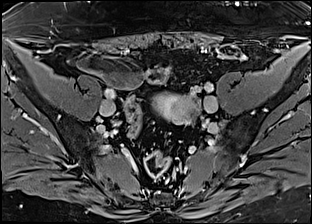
Picture 1: Axial slice of a post-contrast fat-suppressed T1-weighted MRI.
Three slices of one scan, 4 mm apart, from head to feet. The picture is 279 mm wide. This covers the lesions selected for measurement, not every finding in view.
- Outer part of the uterus: 3.0 cm in long axis
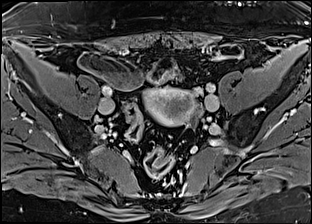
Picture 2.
- Uterus (wall and tumor together): 5.0 × 3.4 cm
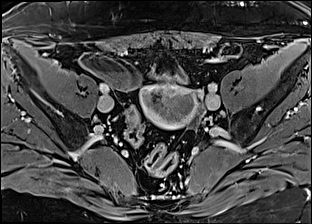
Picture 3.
- Uterus (wall and tumor together): 5.5 × 4.0 cm
Tissue diagnosis of the tumor in the uterus: endometrial carcinoma, endometrioid type.